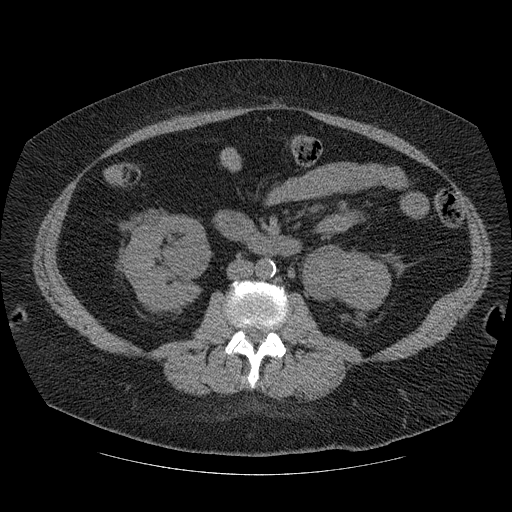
Picture 1: CT, axial slice, soft-tissue window.
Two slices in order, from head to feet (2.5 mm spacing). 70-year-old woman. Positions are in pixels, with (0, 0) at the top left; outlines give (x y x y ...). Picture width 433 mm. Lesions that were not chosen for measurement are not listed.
Tumor in the left kidney: 4.8 cm in long axis; outline (334 245 343 249 346 258 342 283 333 297 316 298 303 286 303 266 308 255 319 247).
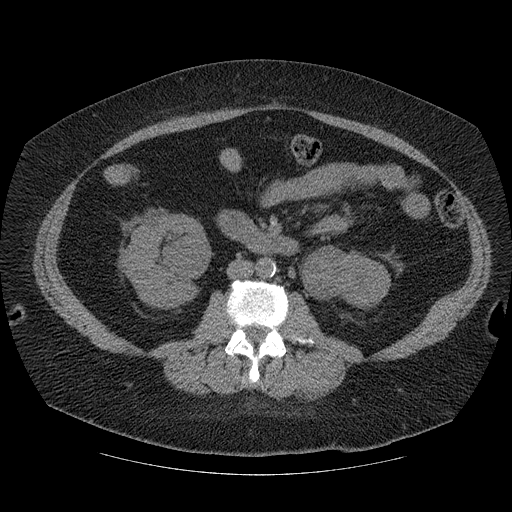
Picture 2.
The picture shows a tumor in the left kidney, 4.6 × 3.6 cm; outline (332 246 339 249 344 255 344 273 339 292 323 299 306 291 302 282 302 269 310 253 320 248).
The tumor in the left kidney proved to be renal cell carcinoma of the clear cell type.